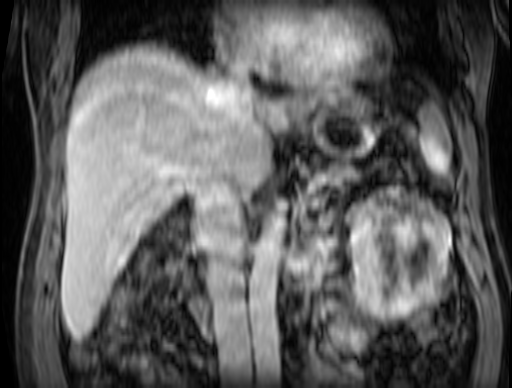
Coronal reformat of a post-contrast fat-suppressed T1-weighted MRI.
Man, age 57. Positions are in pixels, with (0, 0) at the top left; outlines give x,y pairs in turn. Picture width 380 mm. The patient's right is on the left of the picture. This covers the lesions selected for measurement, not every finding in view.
[{"finding": "mass in the left kidney", "details": "102 × 80 mm", "outline": "(372,190,413,190,419,200,442,215,445,220,444,224,450,230,451,245,445,293,404,318,379,322,354,293,349,245,352,227,347,211,355,199)"}]
The mass in the left kidney proved to be clear cell RCC.